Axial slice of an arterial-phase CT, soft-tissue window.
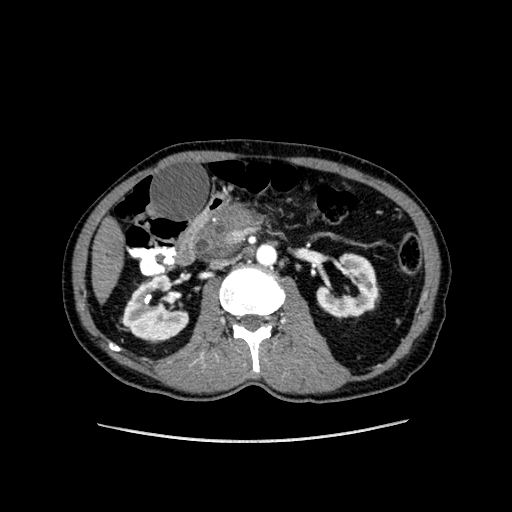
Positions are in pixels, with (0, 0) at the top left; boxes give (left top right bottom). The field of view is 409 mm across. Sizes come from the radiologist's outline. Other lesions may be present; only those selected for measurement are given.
[{"finding": "pancreatic mass", "details": "3.3 × 1.3 cm", "box": "(208 242 246 257)"}, {"finding": "tumor in the pancreas", "details": "2.5 cm in long axis", "box": "(215 195 245 215)"}]